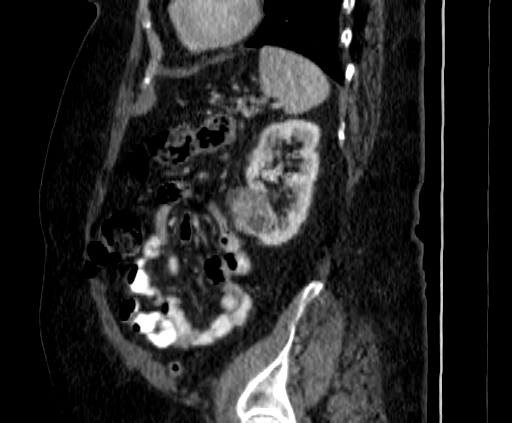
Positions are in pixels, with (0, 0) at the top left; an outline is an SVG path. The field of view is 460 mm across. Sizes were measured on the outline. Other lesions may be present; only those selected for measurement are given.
Measured lesion:
- Mass in the left kidney: 50 × 42 mm, averaging 75 HU; outline M237 186H247L263 192L269 201L273 218L271 227L258 236H249L234 227L231 209L226 201L227 193Z
The mass in the left kidney proved to be clear cell renal cell carcinoma.
Sagittal reformat of a contrast-enhanced CT, soft-tissue window (W 400, L 90).